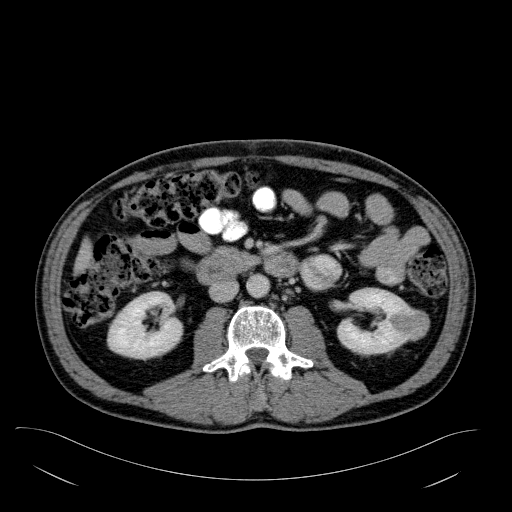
Axial slice of a CT, soft-tissue window.
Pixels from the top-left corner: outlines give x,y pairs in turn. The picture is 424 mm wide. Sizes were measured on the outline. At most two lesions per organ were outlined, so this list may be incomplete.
- Left renal mass: 34 mm in long axis; outline (404,310,420,310,425,312,428,317,429,327,427,332,423,337,413,340,402,335,393,328,390,321,390,317,395,313)
Tissue diagnosis of the left renal mass: renal cell carcinoma of the clear cell type.